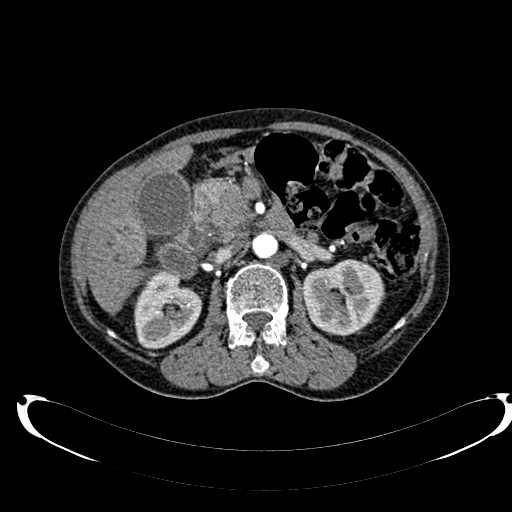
Picture 1: Contrast-enhanced CT, axial slice, soft-tissue window (W 350, L 50).
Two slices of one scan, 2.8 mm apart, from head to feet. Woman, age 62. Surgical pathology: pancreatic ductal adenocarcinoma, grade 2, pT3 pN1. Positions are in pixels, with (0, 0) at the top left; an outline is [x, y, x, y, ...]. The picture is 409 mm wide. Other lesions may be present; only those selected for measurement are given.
- Pancreatic head mass: 3.8 cm in long axis; outline [221, 185, 232, 185, 240, 189, 249, 205, 250, 211, 249, 221, 245, 225, 232, 225, 222, 219, 219, 215, 214, 203, 214, 194, 218, 186]
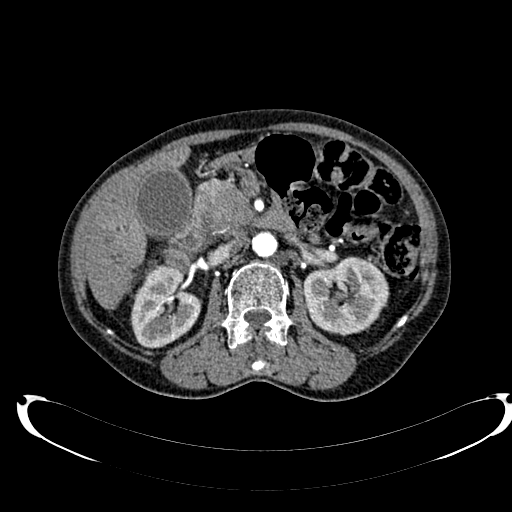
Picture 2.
- Pancreatic head mass: 3.9 × 2.5 cm; outline [231, 184, 237, 188, 251, 208, 251, 221, 242, 225, 233, 225, 219, 217, 213, 204, 213, 193, 217, 185]